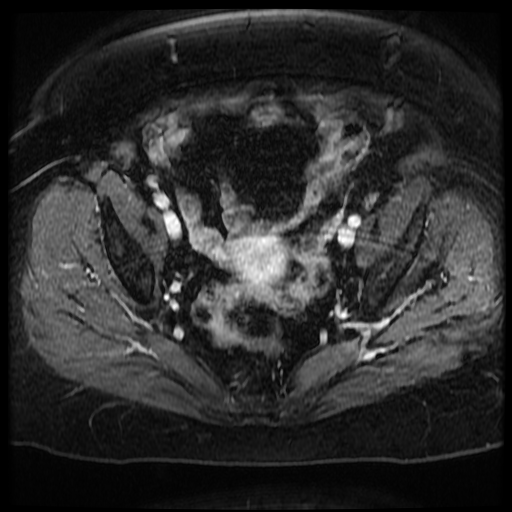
Picture 1: Axial slice of a post-contrast fat-suppressed T1-weighted MRI.
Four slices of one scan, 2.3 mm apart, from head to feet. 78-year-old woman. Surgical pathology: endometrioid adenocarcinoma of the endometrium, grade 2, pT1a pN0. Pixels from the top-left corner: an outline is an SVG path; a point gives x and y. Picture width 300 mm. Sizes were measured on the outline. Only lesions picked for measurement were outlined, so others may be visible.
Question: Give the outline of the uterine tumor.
Answer: Outline M268 243L277 246V253L271 258L267 268L264 271H258L250 264L248 255L250 250Z, 19 × 14 mm.
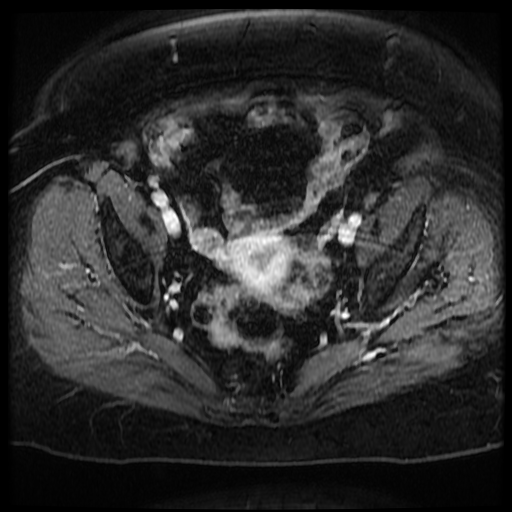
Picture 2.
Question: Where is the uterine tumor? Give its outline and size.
Answer: Outline M268 241H278L284 247V251L278 252L271 260L267 273L260 274L249 267L247 263V255L250 249Z, 24 × 17 mm.
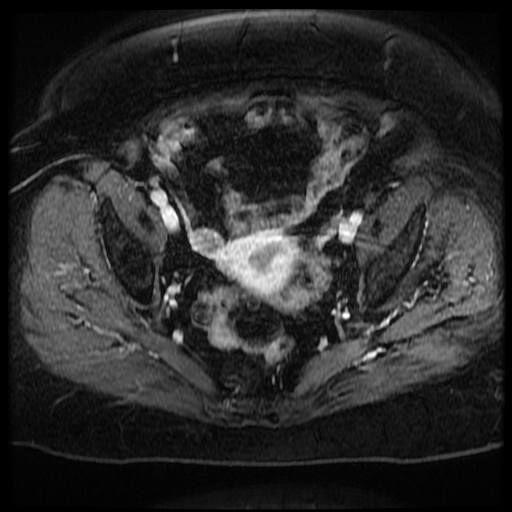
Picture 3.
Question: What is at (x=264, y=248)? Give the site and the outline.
Answer: Uterine tumor, 26 × 18 mm; outline M271 239L282 241L287 247V253L284 255L278 253L273 257L271 268L272 273L271 275L259 276L249 269L247 259L251 252L258 245Z.
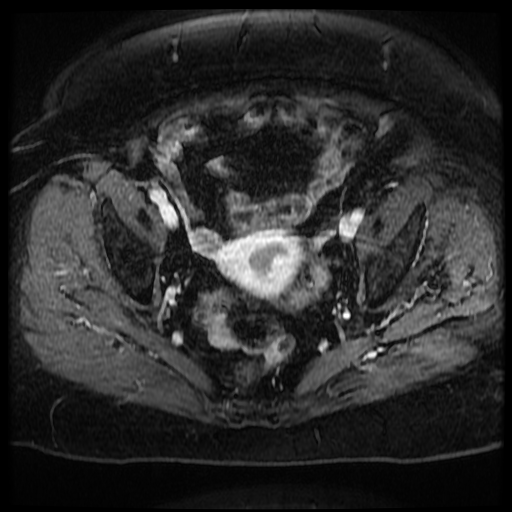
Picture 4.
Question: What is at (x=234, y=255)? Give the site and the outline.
Answer: Outlined region in the uterus, 17 mm in long axis; outline M230 242H241L246 247L245 256L242 261L229 264L220 260L219 252L222 246Z.
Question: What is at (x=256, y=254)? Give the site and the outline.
Answer: Uterine tumor, 27 mm in long axis; outline M278 240L287 246L288 254L286 255H275L271 263L272 266L267 274L271 283H265L249 268L247 258L256 243Z.